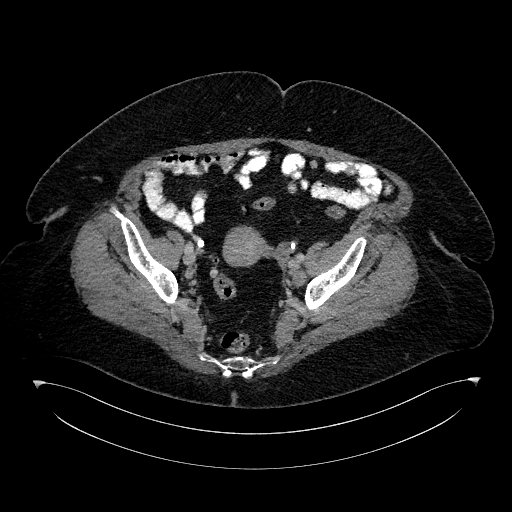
TECHNIQUE: Axial slice of a venous-phase CT, soft-tissue window.
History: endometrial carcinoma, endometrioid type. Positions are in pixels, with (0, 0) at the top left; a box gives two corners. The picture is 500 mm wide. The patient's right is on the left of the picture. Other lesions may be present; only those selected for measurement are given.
FINDINGS:
1. The picture shows a left pelvic lymph node, 1.4 × 1.0 cm; box x1=278 y1=241 x2=291 y2=252.
2. The picture shows a left iliac lymph node, 1.9 × 1.4 cm; box x1=292 y1=269 x2=307 y2=286.